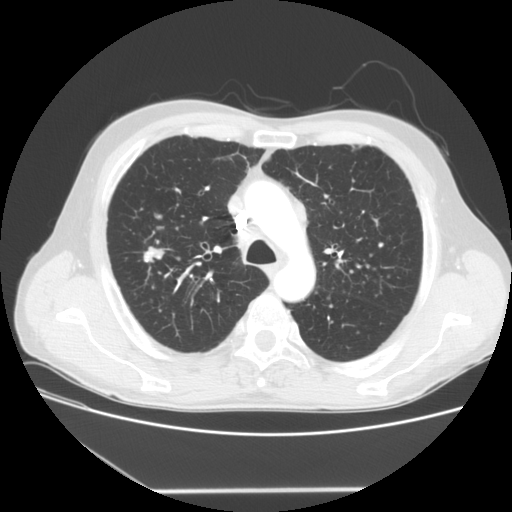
Picture 1: CT, axial slice through the chest, lung window (W 1500, L −600).
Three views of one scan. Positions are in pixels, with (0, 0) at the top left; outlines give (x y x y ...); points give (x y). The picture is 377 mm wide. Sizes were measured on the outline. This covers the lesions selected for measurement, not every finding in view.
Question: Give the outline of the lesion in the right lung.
Answer: Outline (147 245 151 245 155 249 162 249 165 252 160 259 153 257 153 261 145 262 143 255 144 251 147 250), 17 mm in long axis.
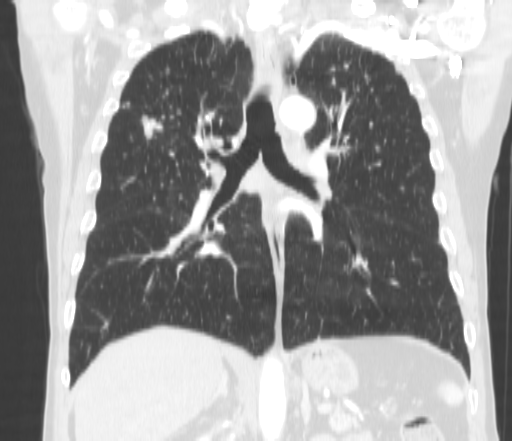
Picture 2: Coronal reformat of a CT, lung window (W 1500, L −600).
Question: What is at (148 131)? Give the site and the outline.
Answer: Lesion in the right lung, 17 × 15 mm; outline (144 119 154 119 163 127 153 133 150 138 147 138 145 135 142 120).
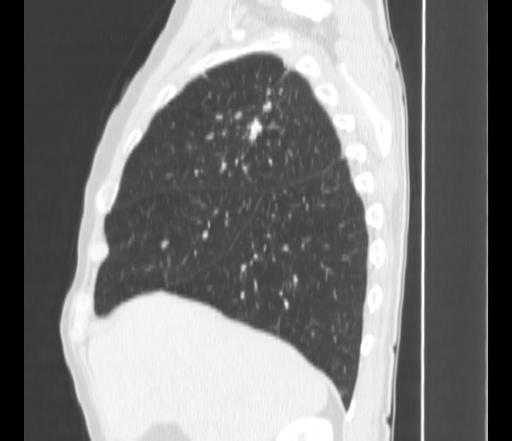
Picture 3: Sagittal reformat of a CT, lung window (W 1500, L −600).
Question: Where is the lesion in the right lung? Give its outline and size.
Answer: Outline (255 119 257 119 261 122 262 127 258 132 256 138 254 138 249 138 248 136 249 133 245 126 249 124 250 122), 16 × 11 mm.
Whole lesion in the right lung: 17 × 12 × 15 mm (long axis, short axis, height); volume about 1.1 mL.